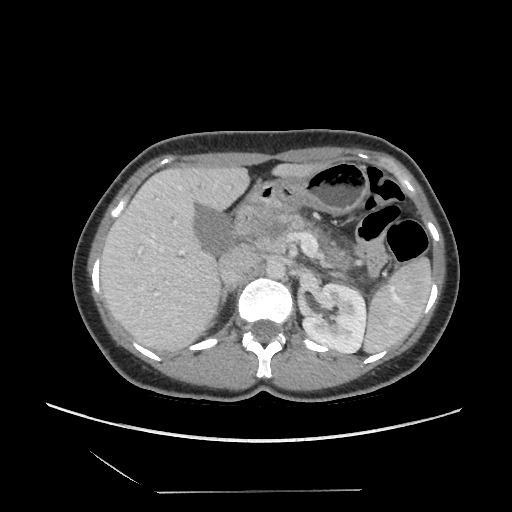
Axial slice of a venous-phase CT, soft-tissue window.
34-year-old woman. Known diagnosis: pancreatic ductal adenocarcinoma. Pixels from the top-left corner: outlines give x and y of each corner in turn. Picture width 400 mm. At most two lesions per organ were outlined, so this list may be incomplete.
The picture shows a mass in the head of the pancreas, 2.7 × 2.5 cm; <outline>271 208 278 208 283 210 287 216 289 224 287 231 277 239 265 239 257 231 257 219 263 211</outline>.